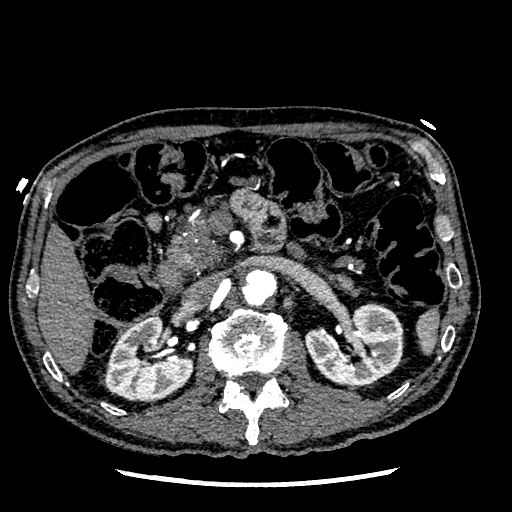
Picture 1: Contrast-enhanced CT (arterial phase), axial slice, soft-tissue window (W 300, L 70).
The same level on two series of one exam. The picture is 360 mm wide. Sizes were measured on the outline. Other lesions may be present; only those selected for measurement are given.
Selected for measurement:
- Mass in the head of the pancreas: 33 mm in long axis, averaging 55 HU
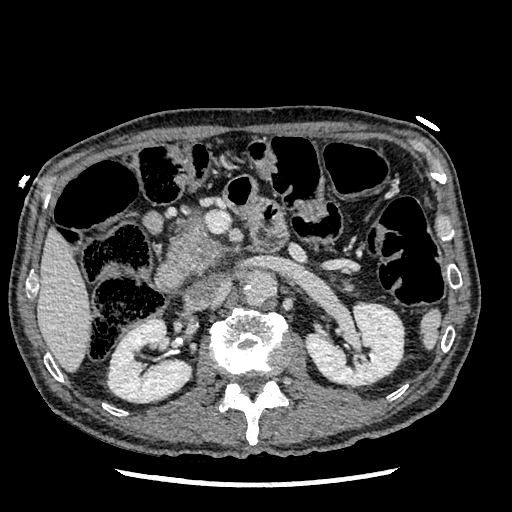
Picture 2: Venous-phase CT, axial slice, soft-tissue window (W 350, L 50).
- Mass in the head of the pancreas: 30 × 20 mm, about 80 HU
The mass in the head of the pancreas measures 55 HU on picture 1 (arterial phase) and 80 HU on picture 2 (venous phase).
The mass in the head of the pancreas proved to be pancreatic ductal adenocarcinoma.